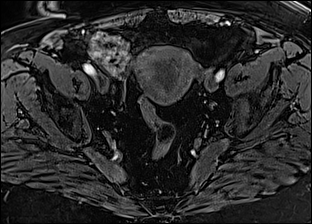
Picture 1: Post-contrast fat-suppressed T1-weighted MRI, axial slice.
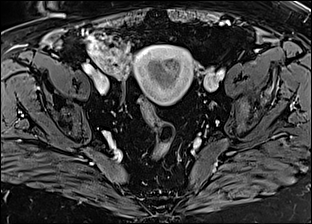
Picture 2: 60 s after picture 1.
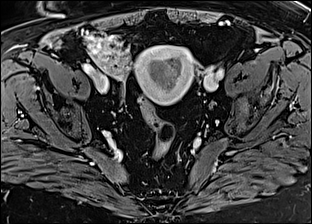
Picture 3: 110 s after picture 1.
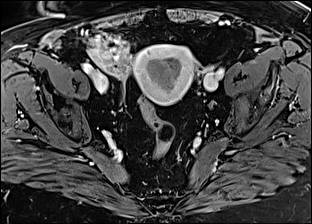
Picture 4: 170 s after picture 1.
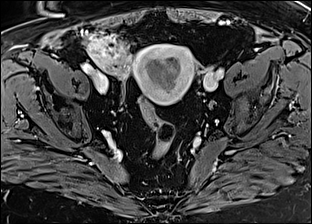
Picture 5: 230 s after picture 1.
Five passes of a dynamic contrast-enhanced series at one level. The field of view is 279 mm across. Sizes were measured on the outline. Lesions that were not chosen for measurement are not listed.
The picture shows the uterus (wall and tumor together), 5.7 × 5.5 cm.
Compared with picture 1, the uterus (wall and tumor together) has a signal of 2.2× on picture 2, 2.2× on picture 3, 2.2× on picture 4 and 2.2× on picture 5.
Pathology of the tumor in the uterus: endometrioid endometrial carcinoma.